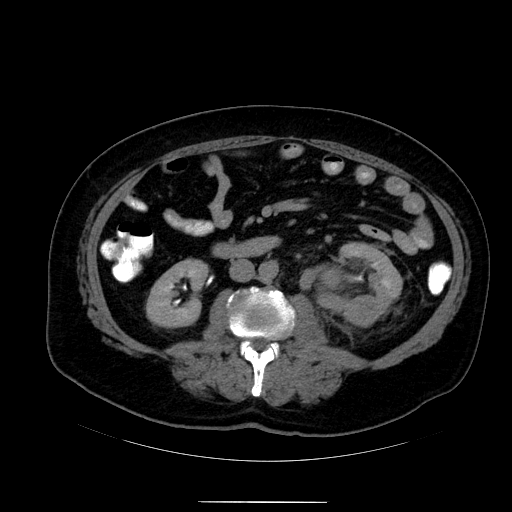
Picture 1: Axial slice of a delayed-phase CT, soft-tissue window (W 400, L 90).
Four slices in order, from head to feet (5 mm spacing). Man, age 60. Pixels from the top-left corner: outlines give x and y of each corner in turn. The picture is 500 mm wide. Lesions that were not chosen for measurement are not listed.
- Outer part of the venous tumor thrombus: 33 × 15 mm; <outline>324 263 325 267 315 278 312 287 308 290 303 290 299 284 300 275 311 267</outline>
- Outer part of the mass in the left kidney: 74 mm in long axis; <outline>331 263 342 267 345 276 345 285 339 294 347 294 353 298 372 295 388 298 389 303 385 311 368 326 355 325 340 313 317 303 315 287</outline>
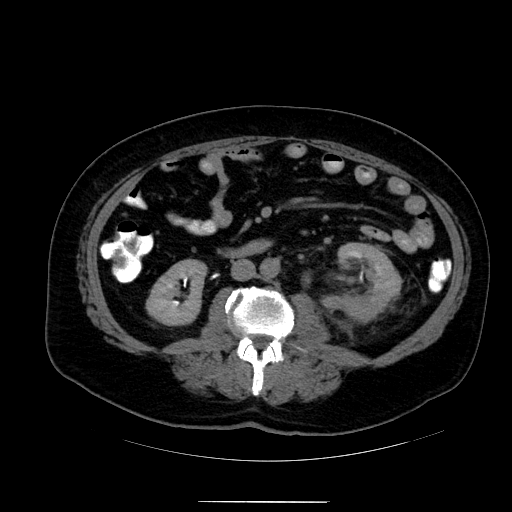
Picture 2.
- Outer part of the venous tumor thrombus: 22 mm in long axis; <outline>308 268 311 269 311 279 309 288 307 290 300 283 300 275 303 270</outline>
- Edge of the mass in the left kidney: 65 mm in long axis; <outline>327 294 370 295 385 300 385 307 371 320 359 323 351 320 340 309 324 306 320 298</outline>
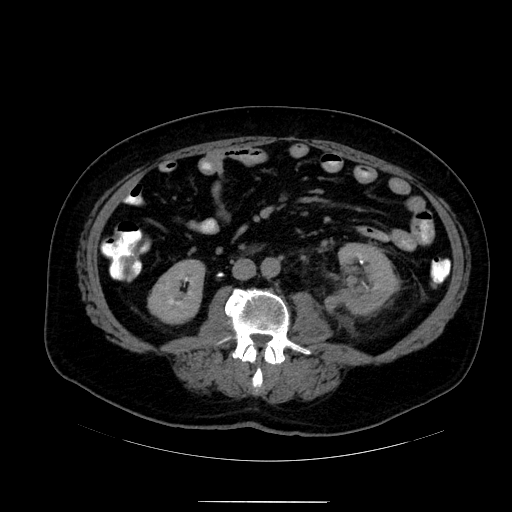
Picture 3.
- Outer part of the mass in the left kidney: 55 × 20 mm; <outline>340 289 347 289 357 295 373 296 380 305 370 314 357 315 349 311 346 305 341 302 329 309 326 306 325 300 326 296</outline>
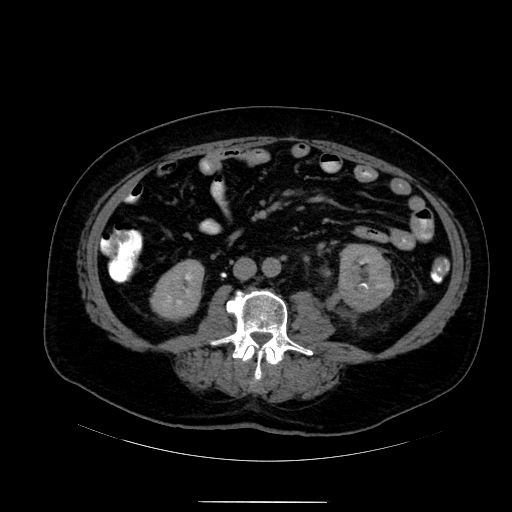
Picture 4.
- Outer part of the mass in the left kidney: 21 × 12 mm; <outline>337 291 339 293 339 299 335 307 329 310 326 307 326 300 330 294</outline>